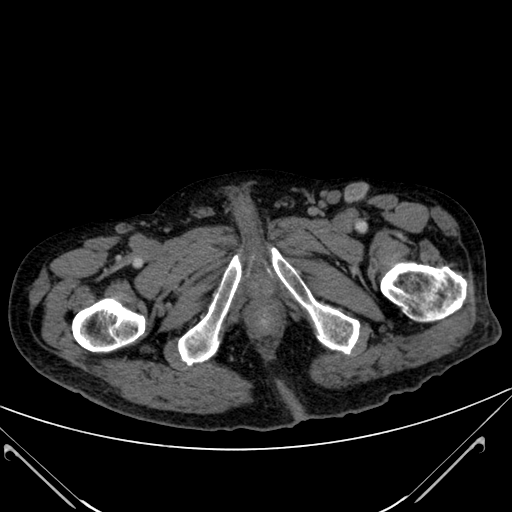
Picture 1: Contrast-enhanced CT, axial slice, soft-tissue window.
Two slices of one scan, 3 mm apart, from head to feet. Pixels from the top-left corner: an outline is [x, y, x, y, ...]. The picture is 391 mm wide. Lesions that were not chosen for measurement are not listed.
Inguinal lymph node: 14 mm in short axis; outline [356, 182, 364, 182, 367, 183, 368, 189, 366, 194, 362, 198, 354, 201, 345, 201, 344, 197, 344, 192, 347, 185].
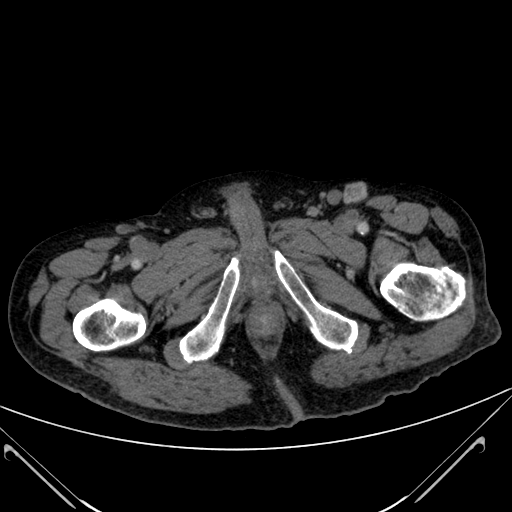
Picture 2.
The picture shows an inguinal lymph node, 16 mm in short axis; outline [356, 182, 362, 182, 365, 184, 367, 191, 364, 198, 350, 203, 344, 203, 343, 195, 346, 185].